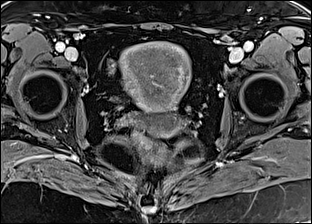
Picture 1: Axial slice of a post-contrast fat-suppressed T1-weighted MRI.
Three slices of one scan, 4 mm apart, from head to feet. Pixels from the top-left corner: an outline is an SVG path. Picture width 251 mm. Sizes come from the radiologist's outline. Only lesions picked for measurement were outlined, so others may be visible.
FINDINGS: Tumor-bearing uterus: 60 × 56 mm; outline M170 43L185 51L190 66L188 82L170 108L159 111L145 109L128 91L122 75L120 58L125 49L132 46Z.
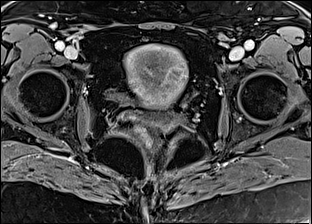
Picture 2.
FINDINGS: The tumor-bearing uterus is seen (54 × 53 mm); outline M148 44L176 48L182 54L188 69V79L182 91L174 102L163 108H151L140 103L127 79L124 67L125 57L129 51Z.
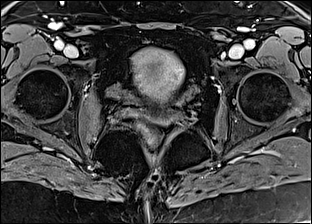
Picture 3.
FINDINGS: The picture shows the uterus, 47 mm in long axis; outline M145 48L161 49L172 53L182 63L184 68L183 78L171 99L163 101L151 100L138 89L132 68V60L136 52Z.
IMPRESSION: Tissue diagnosis of the tumor in the uterus: endometrioid adenocarcinoma of the endometrium.